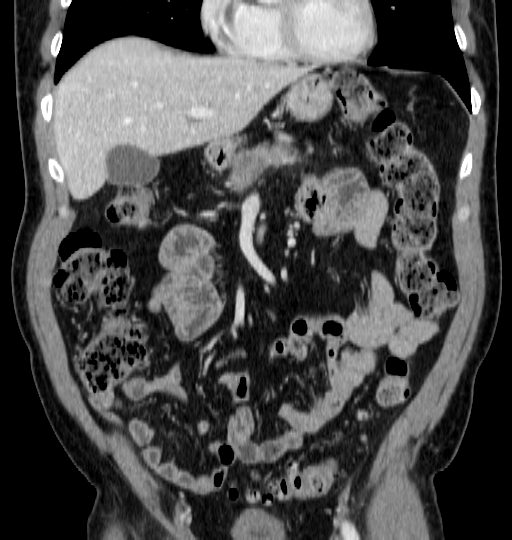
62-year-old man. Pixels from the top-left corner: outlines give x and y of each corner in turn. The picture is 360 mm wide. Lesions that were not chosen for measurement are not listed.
- Region outlined as the pancreatic duct: <outline>289 142 286 147 300 156 300 161 275 161 268 165 255 181 245 187 234 187 229 183 231 169 228 162 235 154 248 148</outline>
Coronal reformat of a contrast-enhanced CT (venous phase), soft-tissue window (W 350, L 50).